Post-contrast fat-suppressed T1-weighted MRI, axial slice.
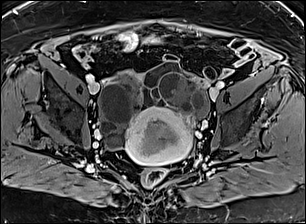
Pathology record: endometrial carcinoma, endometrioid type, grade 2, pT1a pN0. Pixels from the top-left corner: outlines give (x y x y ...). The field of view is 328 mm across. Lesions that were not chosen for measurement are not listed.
| Finding | Details | Position |
|---|---|---|
| Lesion in the right ovary | 8.9 × 4.4 cm | outline (130 70 138 82 138 106 125 130 122 147 108 150 105 148 99 119 98 99 101 86 116 73) |
| Uterine tumor | 5.6 × 4.4 cm | outline (159 114 171 119 182 135 182 148 152 158 136 158 133 151 134 142 145 119) |
| Left ovarian lesion | 8.1 × 5.7 cm | outline (164 62 178 62 182 70 197 75 198 85 206 92 209 109 206 116 198 119 163 103 145 105 142 99 144 74) |